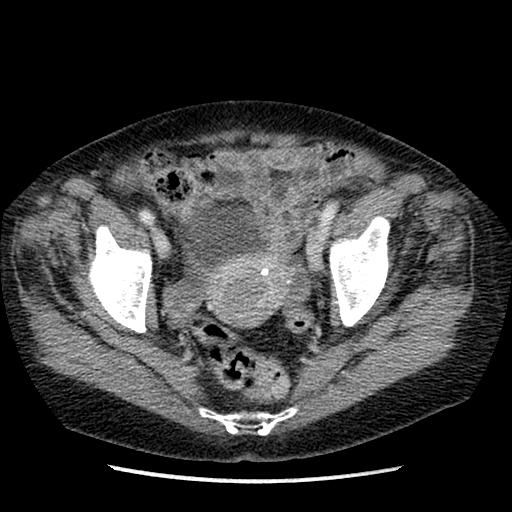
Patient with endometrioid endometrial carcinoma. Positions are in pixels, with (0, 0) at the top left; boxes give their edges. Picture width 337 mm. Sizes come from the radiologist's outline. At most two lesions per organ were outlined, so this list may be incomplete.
- Uterine tumor: 3.8 cm in long axis, averaging 75 HU; box (left=219, top=273, right=271, bottom=314)
Venous-phase CT, axial slice, soft-tissue window (W 350, L 50).